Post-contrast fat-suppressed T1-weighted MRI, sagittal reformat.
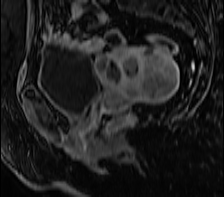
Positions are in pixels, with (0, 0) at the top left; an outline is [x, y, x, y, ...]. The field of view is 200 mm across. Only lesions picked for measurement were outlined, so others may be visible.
- Uterus with the tumor inside it: 81 × 64 mm; outline [112, 47, 161, 49, 172, 56, 178, 67, 177, 90, 165, 102, 133, 102, 120, 113, 102, 113, 104, 103, 96, 97, 102, 90, 94, 67, 95, 58, 112, 50]
Pathology of the tumor in the uterus: endometrial carcinoma, endometrioid type.